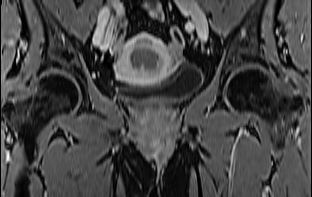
Post-contrast fat-suppressed T1-weighted MRI, coronal reformat.
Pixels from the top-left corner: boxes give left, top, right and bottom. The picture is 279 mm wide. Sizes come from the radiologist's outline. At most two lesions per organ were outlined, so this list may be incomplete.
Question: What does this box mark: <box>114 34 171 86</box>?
Answer: Uterus with the tumor inside it, 54 × 49 mm.
The tumor in the uterus proved to be endometrial carcinoma, endometrioid type.